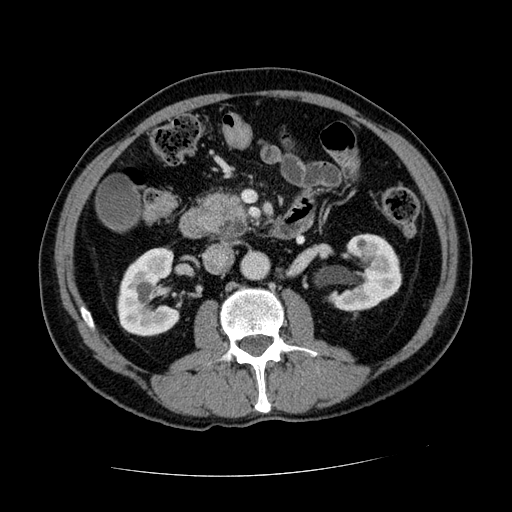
Picture 1: CT, axial slice, soft-tissue window (W 360, L 60).
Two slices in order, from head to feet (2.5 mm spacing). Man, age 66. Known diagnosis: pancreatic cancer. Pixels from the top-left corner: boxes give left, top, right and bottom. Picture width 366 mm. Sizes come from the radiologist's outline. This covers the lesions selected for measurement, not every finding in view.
The region outlined for the tumor in the pancreas is seen (3.8 cm in long axis, about 75 HU); <box>195 190 245 236</box>.
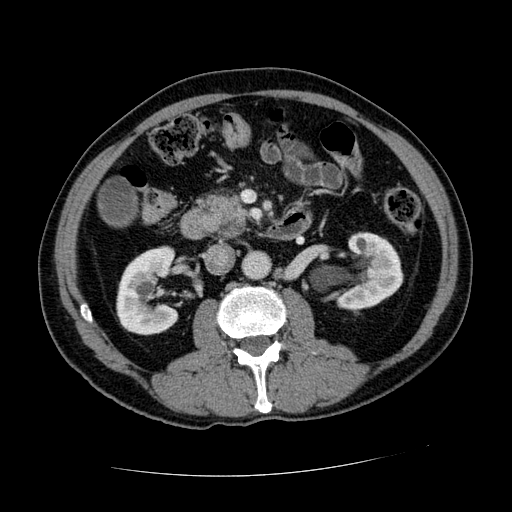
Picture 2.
The picture shows the region outlined for the tumor in the pancreas, 3.5 cm in long axis, averaging 70 HU; <box>198 192 244 233</box>.